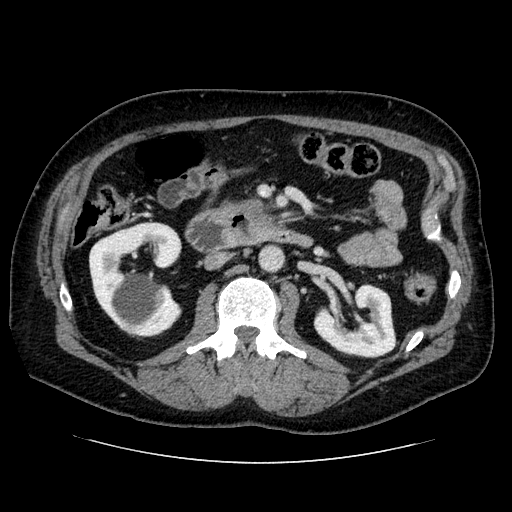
Picture 1: Axial slice of a contrast-enhanced CT (venous phase), soft-tissue window (W 350, L 50).
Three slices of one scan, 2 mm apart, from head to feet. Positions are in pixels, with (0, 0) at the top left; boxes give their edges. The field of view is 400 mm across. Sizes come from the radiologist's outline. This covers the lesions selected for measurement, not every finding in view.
[{"finding": "outer part of the pancreatic head mass", "details": "3.1 × 1.8 cm", "box": "(left=227, top=198, right=265, bottom=220)"}]
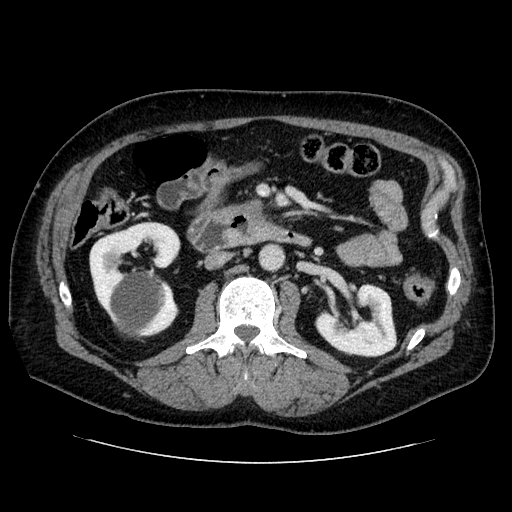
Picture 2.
[{"finding": "edge of the pancreatic head mass", "details": "2.0 × 1.6 cm", "box": "(left=239, top=199, right=263, bottom=218)"}]
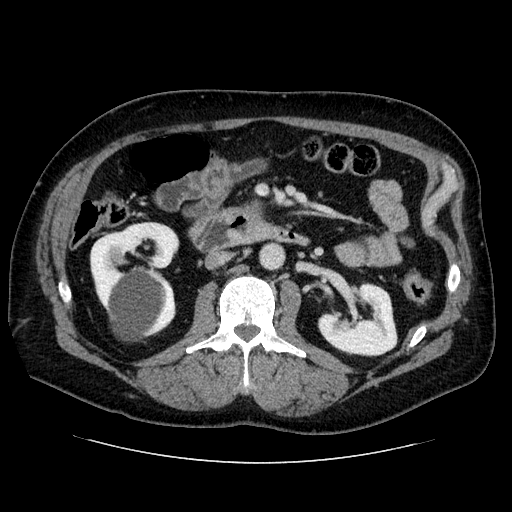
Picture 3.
[{"finding": "edge of the pancreatic head mass", "details": "1.4 × 1.4 cm", "box": "(left=244, top=200, right=261, bottom=216)"}]